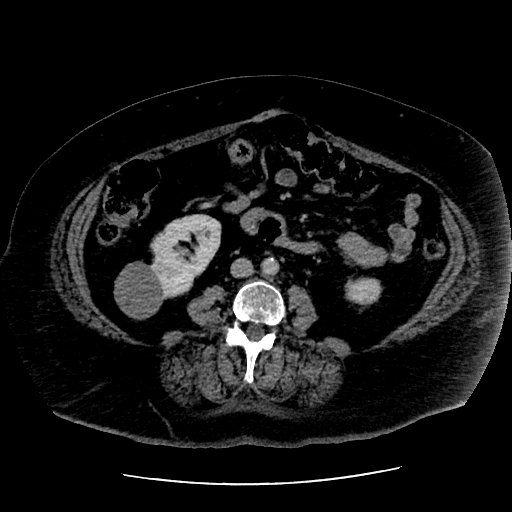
Picture 1: Axial slice of a contrast-enhanced CT, soft-tissue window (W 300, L 70).
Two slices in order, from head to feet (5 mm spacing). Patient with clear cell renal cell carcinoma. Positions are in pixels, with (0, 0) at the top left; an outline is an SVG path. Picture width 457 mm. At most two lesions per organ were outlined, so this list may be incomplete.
The picture shows a mass in the right kidney, 5.2 × 4.5 cm, mean 40 HU; outline M135 261L143 262L154 269L160 281L163 296L155 313L140 319L126 315L117 304L113 293L114 283L121 269Z.
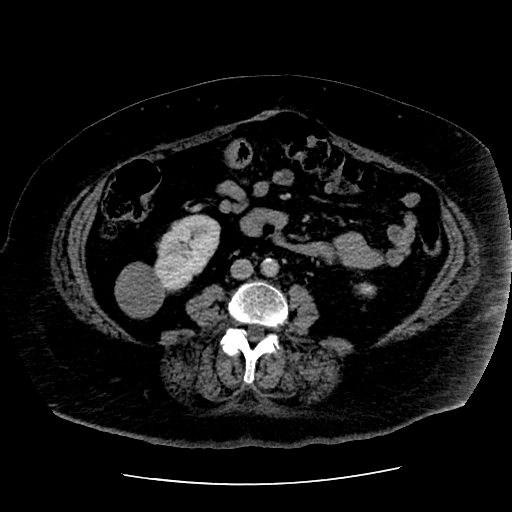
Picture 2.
The picture shows a mass in the right kidney, 5.2 × 4.4 cm, mean 40 HU; outline M133 262H142L151 266L163 289V300L156 312L139 319L123 312L115 295V284L120 272L125 265Z.